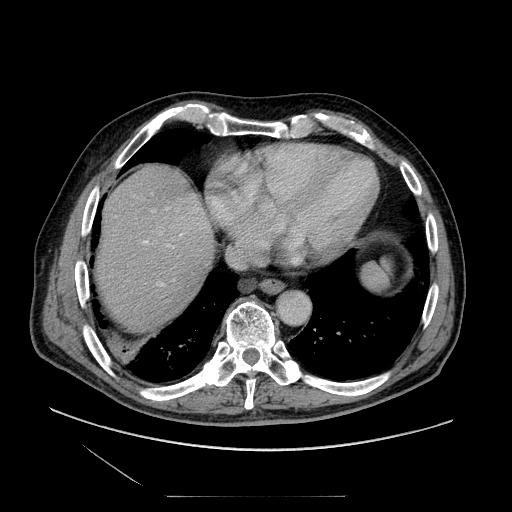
Picture 1: Axial slice of a contrast-enhanced CT (venous phase), soft-tissue window.
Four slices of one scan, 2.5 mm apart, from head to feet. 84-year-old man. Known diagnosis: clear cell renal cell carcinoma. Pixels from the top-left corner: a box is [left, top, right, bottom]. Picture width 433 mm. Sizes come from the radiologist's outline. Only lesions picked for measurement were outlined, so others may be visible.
A mediastinal lymph node is seen (1.3 cm in short axis); box [237, 278, 257, 293].
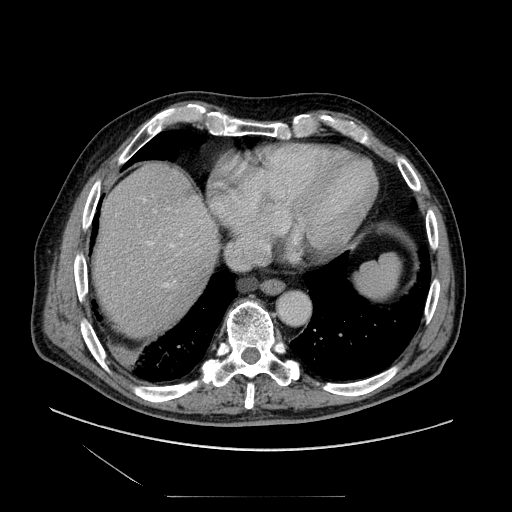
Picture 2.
The picture shows a mediastinal lymph node, 2.0 × 1.3 cm; box [236, 277, 258, 292].
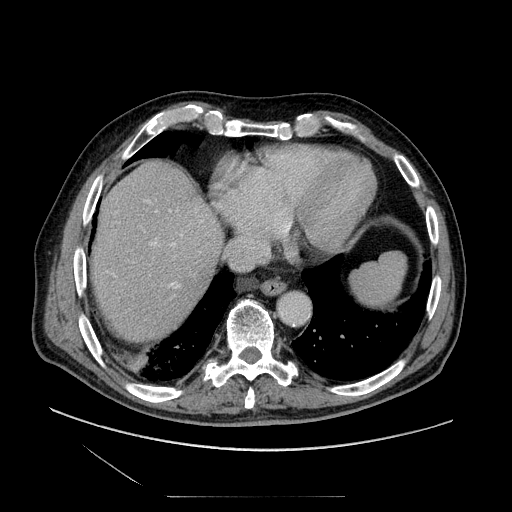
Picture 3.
The picture shows a mediastinal lymph node, 1.2 cm in short axis; box [236, 277, 258, 291].
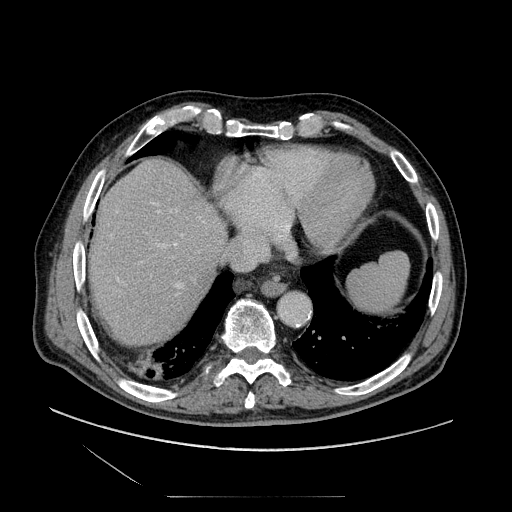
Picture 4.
A mediastinal lymph node is seen (1.2 × 0.9 cm); box [239, 280, 253, 290].